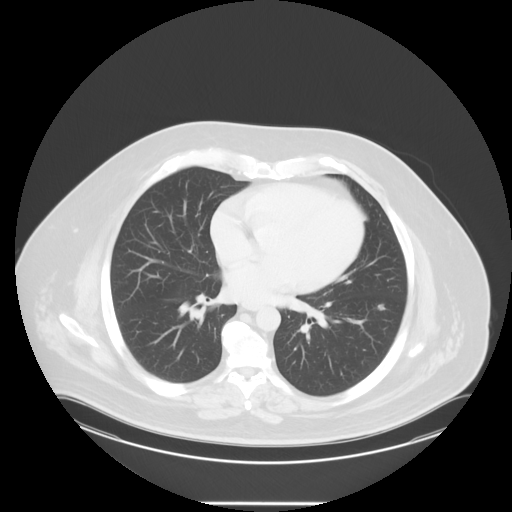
Picture 1: CT, axial slice through the chest, lung window (W 1500, L −600).
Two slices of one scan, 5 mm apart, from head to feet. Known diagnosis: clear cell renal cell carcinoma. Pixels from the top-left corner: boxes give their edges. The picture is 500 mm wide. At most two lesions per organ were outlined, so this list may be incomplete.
Measured lesion: Lesion in the left lung: 8 × 6 mm; box (left=380, top=304, right=385, bottom=310).
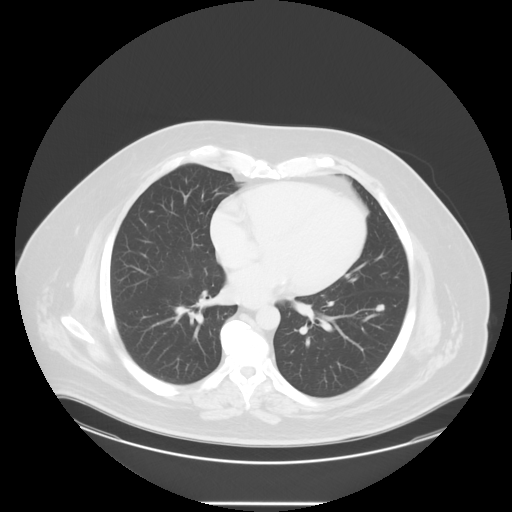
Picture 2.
A lesion in the left lung is seen (12 × 8 mm); box (left=374, top=304, right=385, bottom=311).